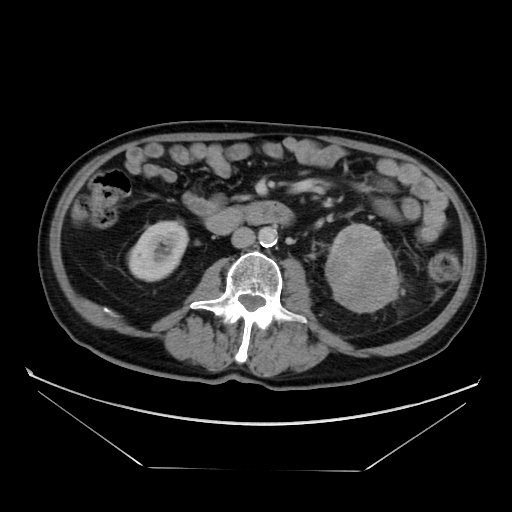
Picture 1: Axial slice of a contrast-enhanced CT, soft-tissue window (W 350, L 50).
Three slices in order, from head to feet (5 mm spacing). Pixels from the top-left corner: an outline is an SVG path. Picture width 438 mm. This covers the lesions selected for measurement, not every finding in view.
- Mass in the left kidney: 7.6 × 5.9 cm, mean 65 HU; outline M355 224L366 225L379 232L393 259L397 277L395 298L366 312L355 311L337 301L326 275V265L337 234Z
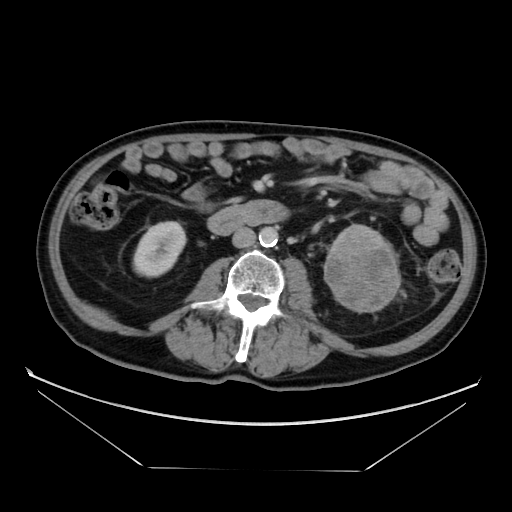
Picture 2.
- Mass in the left kidney: 7.6 × 6.4 cm, mean 55 HU; outline M352 225H364L389 241L396 256L399 285L394 297L376 310H359L346 306L337 300L324 277L325 262L333 242L341 231Z
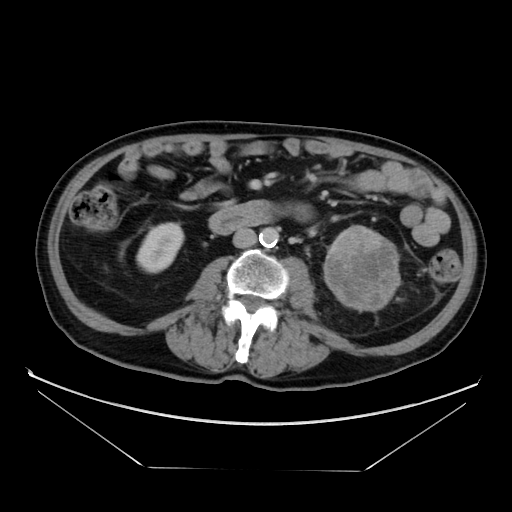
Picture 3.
- Mass in the left kidney: 7.5 cm in long axis, about 50 HU; outline M353 226H363L380 234L395 247L399 284L387 303L378 309H364L344 303L324 279V267L330 248L341 232Z
Tissue diagnosis of the mass in the left kidney: renal cell carcinoma of the clear cell type.